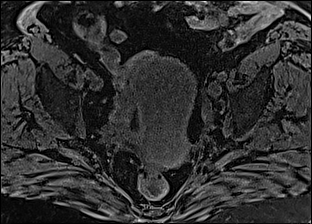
Picture 1: Axial slice of a post-contrast fat-suppressed T1-weighted MRI.
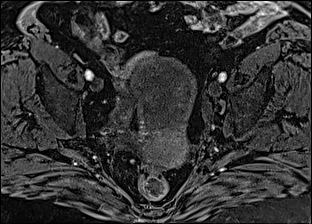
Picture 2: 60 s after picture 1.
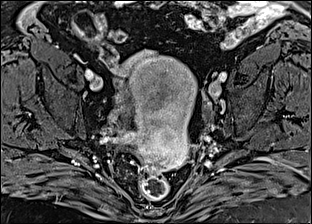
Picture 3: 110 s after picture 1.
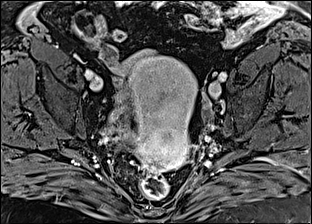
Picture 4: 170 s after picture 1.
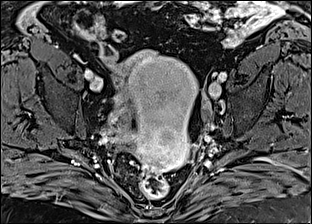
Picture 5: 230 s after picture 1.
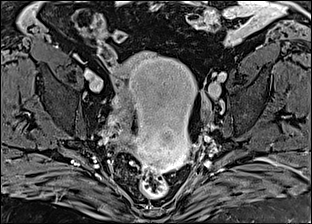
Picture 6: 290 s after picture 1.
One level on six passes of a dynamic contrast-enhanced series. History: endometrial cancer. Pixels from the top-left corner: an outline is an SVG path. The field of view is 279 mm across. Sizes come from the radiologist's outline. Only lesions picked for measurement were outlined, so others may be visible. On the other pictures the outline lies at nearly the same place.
[{"finding": "uterus with the tumor inside it", "details": "101 × 59 mm", "outline": "M156 57H172L188 68L196 83V96L187 117L185 158L181 165L167 169L146 161L136 147L137 109L130 86V76L137 65Z"}]